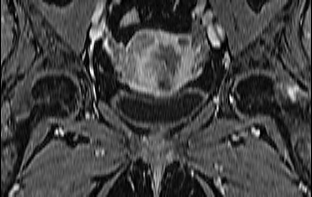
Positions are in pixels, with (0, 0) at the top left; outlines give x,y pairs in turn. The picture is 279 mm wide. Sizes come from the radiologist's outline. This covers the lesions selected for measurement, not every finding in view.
- Uterus with the tumor inside it: 72 mm in long axis; outline (140,29,177,31,191,36,190,44,196,59,192,73,195,79,182,87,177,95,150,95,133,91,128,86,125,49,130,38)
The tumor in the uterus proved to be endometrioid adenocarcinoma of the endometrium.
Post-contrast fat-suppressed T1-weighted MRI, coronal reformat.